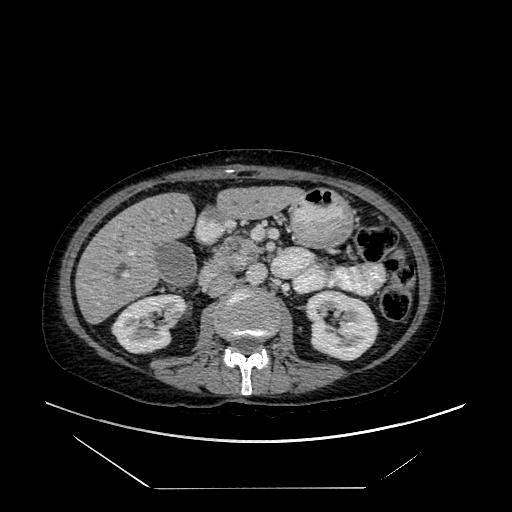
Picture 1: Axial slice of a contrast-enhanced CT (venous phase), soft-tissue window (W 360, L 60).
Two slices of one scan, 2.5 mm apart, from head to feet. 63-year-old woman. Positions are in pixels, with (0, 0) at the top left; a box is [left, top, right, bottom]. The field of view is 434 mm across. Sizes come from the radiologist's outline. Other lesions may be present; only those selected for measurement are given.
FINDINGS: The picture shows a mass in the pancreas, 3.7 × 2.9 cm, averaging 75 HU; box [215, 237, 256, 270].
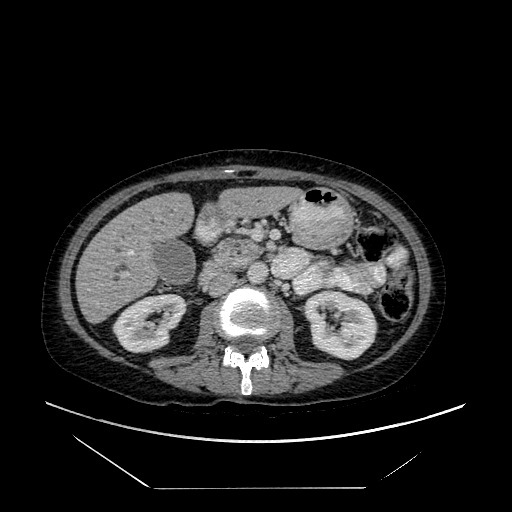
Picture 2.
FINDINGS: Mass in the pancreas: 3.9 × 2.7 cm, mean 80 HU; box [214, 239, 258, 270].